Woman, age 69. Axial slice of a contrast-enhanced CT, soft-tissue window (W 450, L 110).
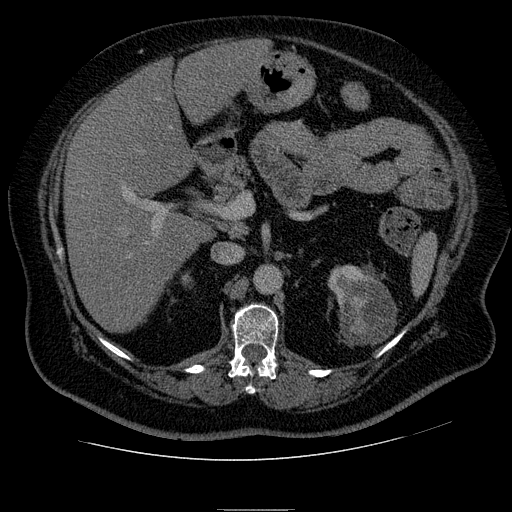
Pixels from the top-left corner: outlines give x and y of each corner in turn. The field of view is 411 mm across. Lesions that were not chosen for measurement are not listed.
Lesions selected for measurement: Outer part of the mass in the right kidney: 14 × 9 mm; <outline>185 273 190 275 192 280 191 288 183 287 181 280 182 274</outline>. The picture shows a left renal mass, 54 mm in long axis; <outline>362 280 376 281 386 287 395 307 396 320 392 333 384 340 361 345 347 341 342 336 340 308 344 290</outline>.